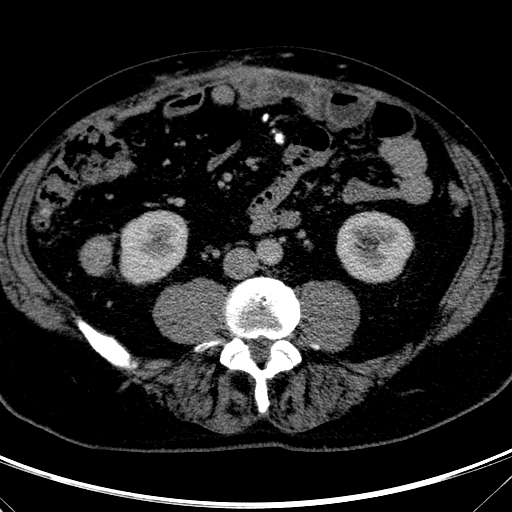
Picture 1: Venous-phase CT, axial slice, soft-tissue window (W 300, L 70), mean of 3 thin slices.
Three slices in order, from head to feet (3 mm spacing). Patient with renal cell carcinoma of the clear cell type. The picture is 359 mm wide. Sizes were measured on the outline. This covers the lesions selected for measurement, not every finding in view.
FINDINGS: Right renal mass: 30 × 22 mm.
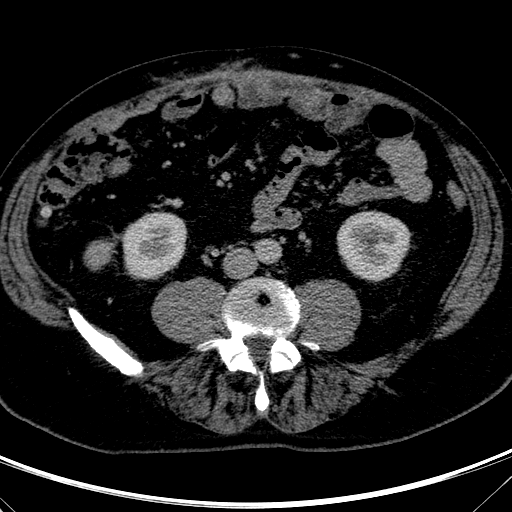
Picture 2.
FINDINGS: Right renal mass: 23 × 19 mm.
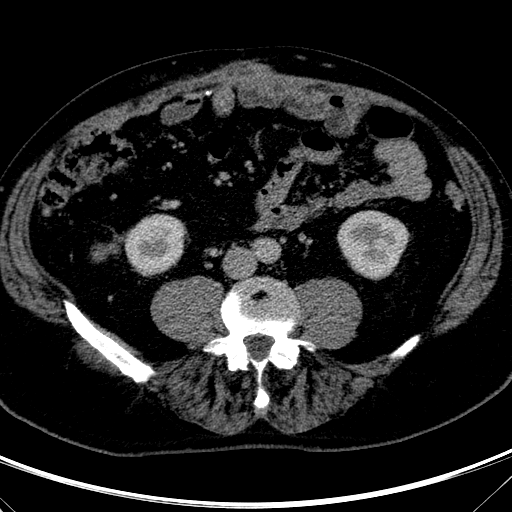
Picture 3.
FINDINGS: The picture shows the outer part of the right renal mass, 14 × 12 mm.